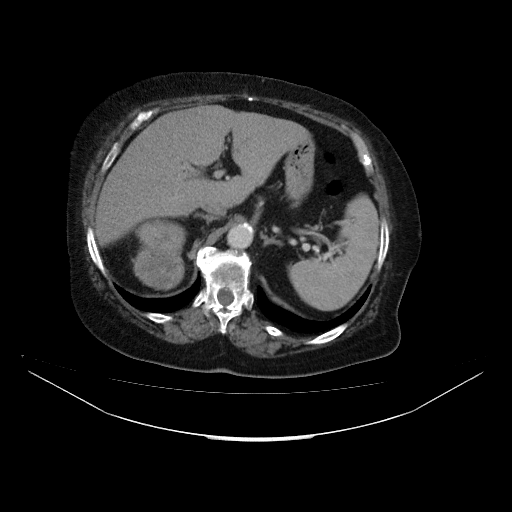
TECHNIQUE: Contrast-enhanced CT, axial slice, soft-tissue window (W 400, L 50).
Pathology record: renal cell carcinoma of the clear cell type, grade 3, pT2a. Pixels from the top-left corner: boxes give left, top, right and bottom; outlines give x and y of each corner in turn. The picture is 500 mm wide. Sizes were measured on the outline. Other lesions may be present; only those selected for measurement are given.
FINDINGS:
1. The picture shows the region outlined for the tumor in the right kidney, 70 × 54 mm, averaging 40 HU; <outline>169 220 179 224 185 233 179 253 183 263 183 277 170 289 148 285 133 271 133 261 143 245 137 236 137 228 145 222</outline>.
2. The outer part of the venous tumor thrombus is seen (13 × 8 mm); <box>204 204 215 212</box>.